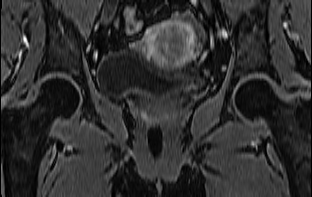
Coronal reformat of a post-contrast fat-suppressed T1-weighted MRI.
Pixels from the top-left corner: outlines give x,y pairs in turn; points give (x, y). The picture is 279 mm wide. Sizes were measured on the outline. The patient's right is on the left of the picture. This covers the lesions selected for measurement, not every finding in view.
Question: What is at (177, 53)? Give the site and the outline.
Answer: Uterus (wall and tumor together), 6.7 × 4.8 cm; outline (168,18,179,18,193,22,198,36,197,41,202,47,198,55,186,63,180,71,163,71,153,66,153,63,128,48,129,43,140,39,146,29).
The tumor in the uterus proved to be endometrioid adenocarcinoma of the endometrium.